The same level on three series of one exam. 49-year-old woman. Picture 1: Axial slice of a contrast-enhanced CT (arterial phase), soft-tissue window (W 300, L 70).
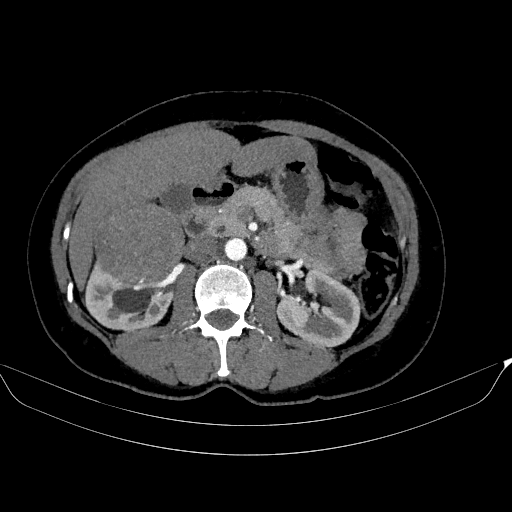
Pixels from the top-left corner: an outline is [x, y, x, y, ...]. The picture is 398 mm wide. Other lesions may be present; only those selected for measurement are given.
FINDINGS: A right renal mass is seen (7.0 × 6.4 cm, averaging 55 HU); outline [128, 203, 149, 203, 173, 214, 182, 228, 183, 245, 177, 263, 165, 276, 153, 282, 142, 283, 123, 279, 109, 272, 97, 256, 94, 240, 99, 221, 112, 210].
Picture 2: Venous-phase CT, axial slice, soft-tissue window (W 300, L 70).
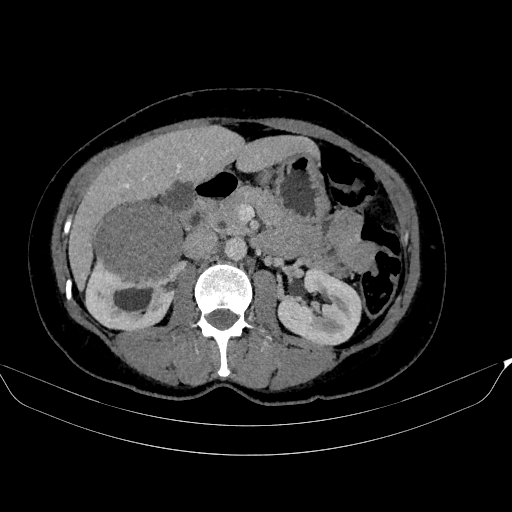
FINDINGS: A right renal mass is seen (7.0 × 6.0 cm, about 50 HU); outline [127, 202, 145, 202, 170, 210, 182, 232, 181, 250, 174, 267, 155, 278, 124, 278, 106, 271, 97, 257, 94, 234, 98, 221, 108, 210].
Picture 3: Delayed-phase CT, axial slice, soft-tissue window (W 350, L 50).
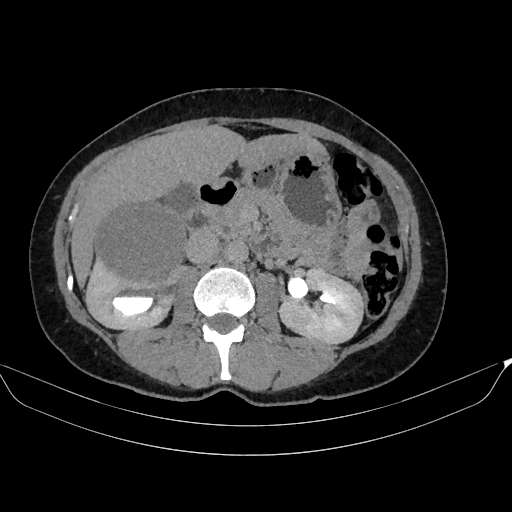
FINDINGS: The picture shows a right renal mass, 7.2 cm in long axis, about 40 HU; outline [130, 200, 142, 200, 170, 209, 178, 215, 184, 229, 185, 248, 180, 262, 167, 278, 157, 284, 138, 285, 120, 279, 103, 265, 94, 246, 94, 234, 100, 219, 115, 205].
Mean attenuation of the right renal mass: 55 HU on picture 1 (arterial phase), 50 HU on picture 2 (venous phase) and 40 HU on picture 3 (delayed phase).
IMPRESSION: The right renal mass proved to be renal cell carcinoma of the clear cell type.